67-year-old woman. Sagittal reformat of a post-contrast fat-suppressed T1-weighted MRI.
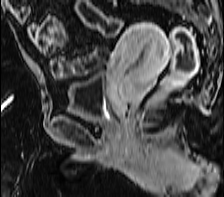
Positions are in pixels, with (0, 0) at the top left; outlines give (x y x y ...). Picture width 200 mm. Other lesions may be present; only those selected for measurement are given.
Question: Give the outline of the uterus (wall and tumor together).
Answer: Outline (150 20 160 26 168 40 168 62 156 77 136 89 133 104 115 104 106 93 109 60 125 29 134 22), 82 × 49 mm.
The tumor in the uterus proved to be endometrial carcinoma, endometrioid type.